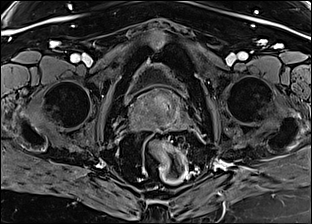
Picture 1: Post-contrast fat-suppressed T1-weighted MRI, axial slice.
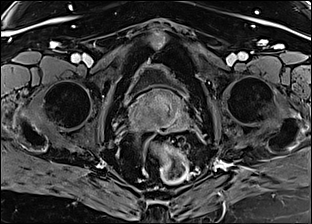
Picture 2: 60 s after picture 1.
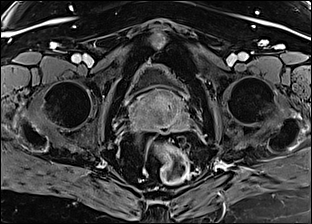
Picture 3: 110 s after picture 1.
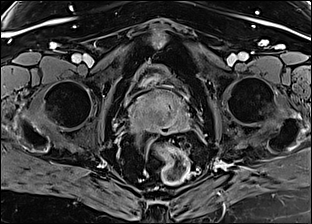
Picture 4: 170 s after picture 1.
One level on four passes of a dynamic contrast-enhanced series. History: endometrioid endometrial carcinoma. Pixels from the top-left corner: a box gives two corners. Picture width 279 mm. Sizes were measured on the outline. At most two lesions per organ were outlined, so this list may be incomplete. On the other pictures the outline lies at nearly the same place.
Uterus: 5.1 × 3.4 cm; box x1=132 y1=90 x2=178 y2=138.